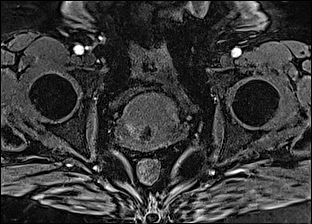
Picture 1: Post-contrast fat-suppressed T1-weighted MRI, axial slice.
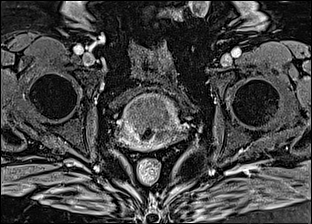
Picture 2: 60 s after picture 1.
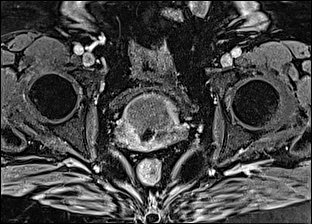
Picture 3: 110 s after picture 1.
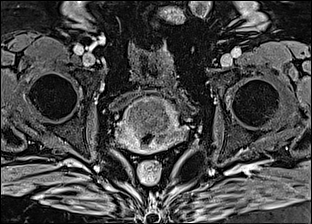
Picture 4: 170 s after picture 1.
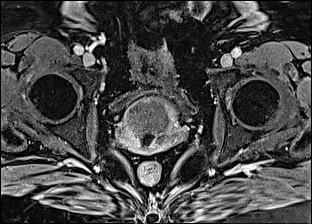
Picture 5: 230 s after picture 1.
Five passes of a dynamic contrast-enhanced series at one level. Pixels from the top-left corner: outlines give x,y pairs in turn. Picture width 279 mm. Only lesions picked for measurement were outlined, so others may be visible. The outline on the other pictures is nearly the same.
The uterus is seen (6.7 × 5.3 cm); outline (157,96,172,101,176,107,181,127,187,127,185,140,146,155,121,149,115,140,114,132,126,110,141,98).
Compared with picture 1, the uterus has a signal of 1.5× on picture 2, 1.5× on picture 3, 1.6× on picture 4 and 1.5× on picture 5.